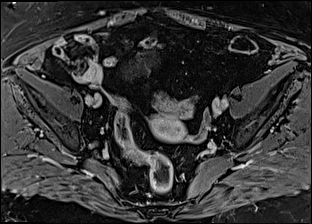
Picture 1: Axial slice of a post-contrast fat-suppressed T1-weighted MRI. 279 mm wide.
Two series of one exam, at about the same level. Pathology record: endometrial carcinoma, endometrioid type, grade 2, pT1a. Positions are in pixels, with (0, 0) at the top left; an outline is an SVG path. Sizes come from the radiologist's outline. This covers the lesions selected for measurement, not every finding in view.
- Uterus: 3.5 × 2.2 cm; outline M155 117H164L177 119L182 123L185 128L186 135L185 138L180 141L175 142L165 141L159 138L152 132L149 125L150 120Z
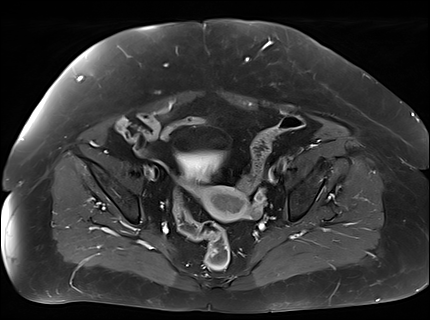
Picture 2: Axial slice of a post-contrast fat-suppressed T1-weighted MRI. 403 mm wide.
- Tumor-bearing uterus: 4.4 × 3.4 cm; outline M214 186H227L235 188L243 193L247 198L248 203L247 208L241 217L230 222L219 221L212 217L207 211L203 201V194L204 192L208 188Z